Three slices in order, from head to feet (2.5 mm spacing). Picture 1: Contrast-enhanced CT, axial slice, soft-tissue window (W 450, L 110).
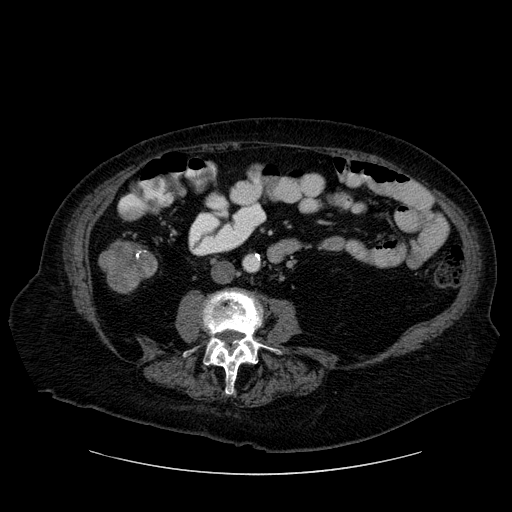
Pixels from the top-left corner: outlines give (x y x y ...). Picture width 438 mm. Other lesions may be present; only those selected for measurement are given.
FINDINGS: A mass in the right kidney is seen (51 × 45 mm); outline (118 240 133 241 151 253 157 263 156 270 152 276 140 280 133 290 127 292 118 291 109 285 105 272 99 263 100 253).
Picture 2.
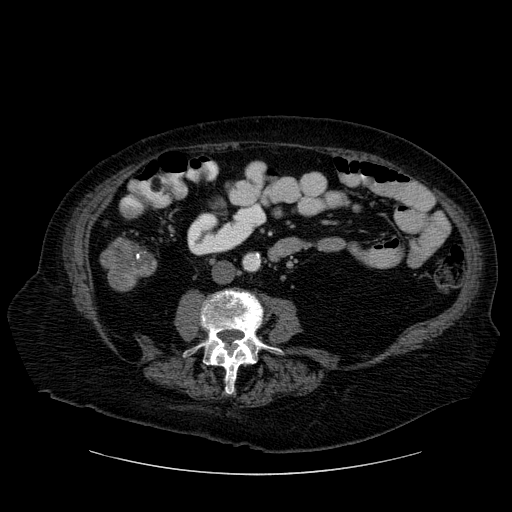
FINDINGS: The picture shows a mass in the right kidney, 50 mm in long axis; outline (117 238 131 240 153 255 156 261 152 274 138 278 131 289 125 291 109 285 107 270 100 262 101 252).
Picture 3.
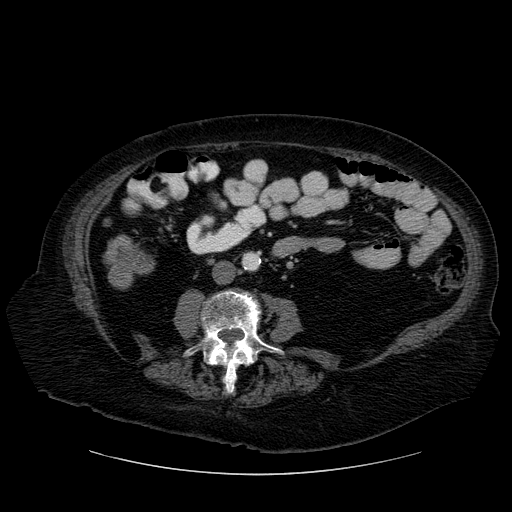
FINDINGS: Mass in the right kidney: 46 mm in long axis; outline (119 235 127 236 138 249 150 256 153 263 151 272 146 274 139 273 134 275 131 284 123 288 114 287 110 283 108 277 109 266 104 263 102 258 106 250 107 241).
IMPRESSION: The mass in the right kidney proved to be clear cell RCC.